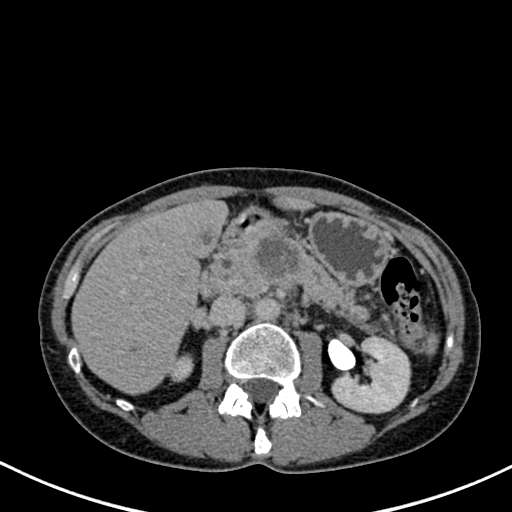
Picture 1: Contrast-enhanced CT, axial slice, soft-tissue window (W 360, L 60).
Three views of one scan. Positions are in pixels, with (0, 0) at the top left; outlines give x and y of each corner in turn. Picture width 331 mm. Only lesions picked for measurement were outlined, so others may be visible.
[{"finding": "mass in the head of the pancreas", "details": "3.5 × 3.2 cm, averaging 40 HU", "outline": "<outline>284 234 299 245 304 259 303 269 299 275 281 282 266 281 259 277 254 264 253 251 255 243 265 235</outline>"}]
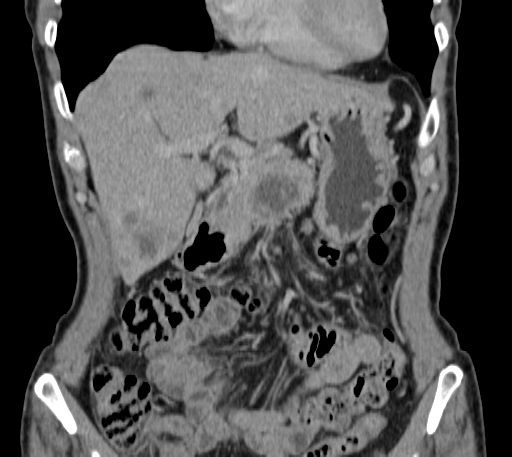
Picture 2: Coronal reformat of a contrast-enhanced CT, soft-tissue window (W 360, L 60).
[{"finding": "mass in the head of the pancreas", "details": "3.5 cm in long axis, averaging 40 HU", "outline": "<outline>296 172 300 177 304 191 288 217 273 217 254 205 254 181 263 174</outline>"}]
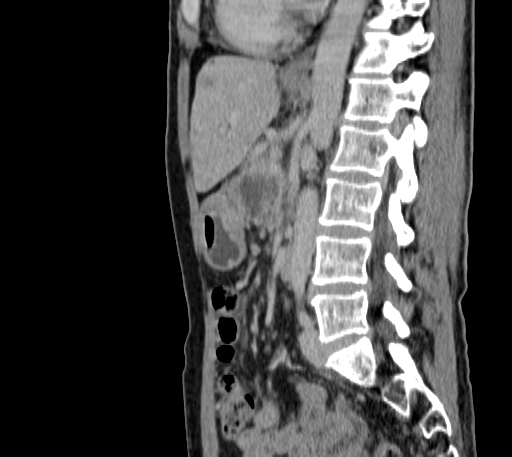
Picture 3: Sagittal reformat of a contrast-enhanced CT, soft-tissue window (W 360, L 60).
[{"finding": "mass in the head of the pancreas", "details": "3.3 cm in long axis, mean 35 HU", "outline": "<outline>244 172 271 172 280 181 282 191 274 205 263 217 250 217 232 196 232 184</outline>"}]
Over the whole scan the mass in the head of the pancreas measures 3.5 × 3.2 cm across and 3.0 cm from top to bottom, about 17 mL.
Pathology of the mass in the head of the pancreas: pancreatic ductal adenocarcinoma.